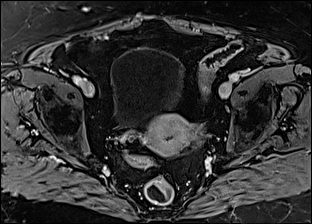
Picture 1: Post-contrast fat-suppressed T1-weighted MRI, axial slice.
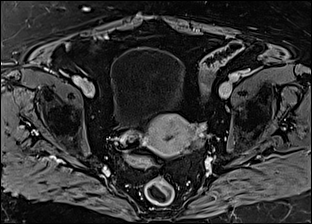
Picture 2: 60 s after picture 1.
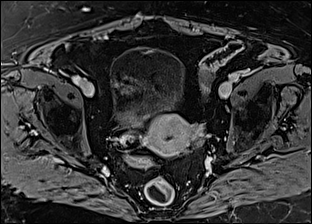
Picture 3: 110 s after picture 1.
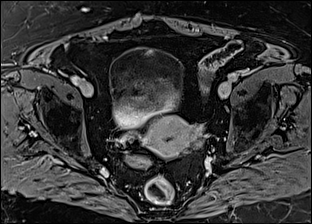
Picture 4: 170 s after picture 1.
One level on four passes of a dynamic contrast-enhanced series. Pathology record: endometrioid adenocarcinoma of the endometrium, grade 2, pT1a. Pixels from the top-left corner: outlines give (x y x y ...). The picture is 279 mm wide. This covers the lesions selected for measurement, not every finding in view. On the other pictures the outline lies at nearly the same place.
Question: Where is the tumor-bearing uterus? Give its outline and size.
Answer: Outline (169 116 177 116 183 119 190 130 190 140 187 150 174 156 164 156 154 151 147 137 148 129 151 123), 40 × 38 mm.